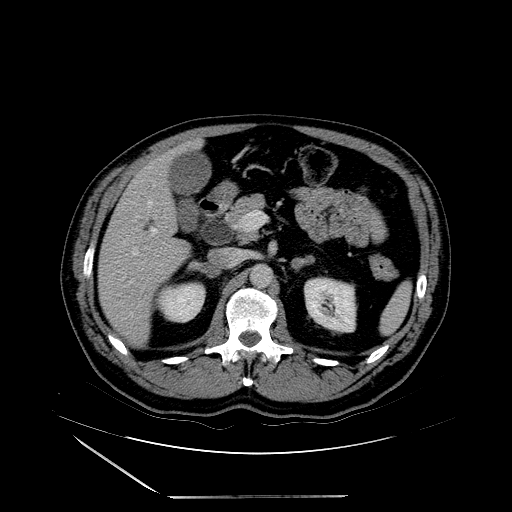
Picture 1: Contrast-enhanced CT, axial slice, soft-tissue window (W 300, L 70).
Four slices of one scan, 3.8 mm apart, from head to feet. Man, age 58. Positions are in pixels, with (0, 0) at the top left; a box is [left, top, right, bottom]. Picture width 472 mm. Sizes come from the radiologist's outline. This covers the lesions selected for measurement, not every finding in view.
FINDINGS: The whole adrenal gland is seen (1.9 cm in long axis); box [200, 263, 219, 277].
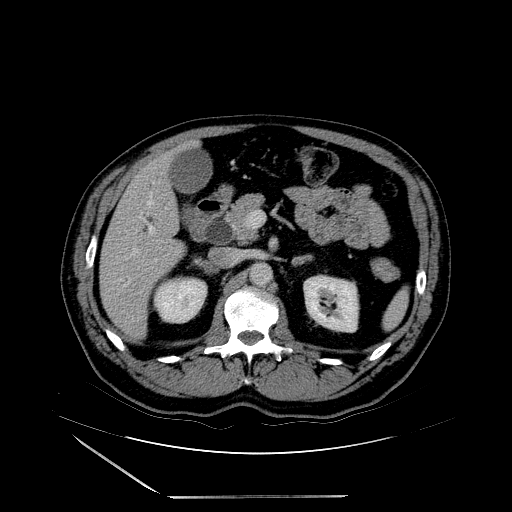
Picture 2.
FINDINGS: The picture shows the whole adrenal gland, 1.6 × 1.1 cm; box [203, 261, 218, 275].
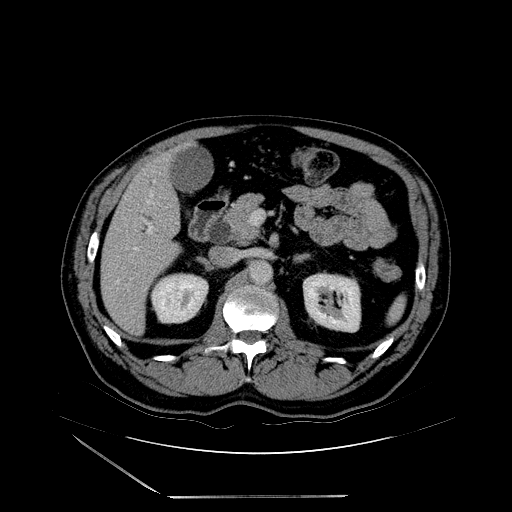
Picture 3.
FINDINGS: Outer part of the mass in the pancreas: 1.1 × 0.8 cm; box [233, 230, 241, 241].
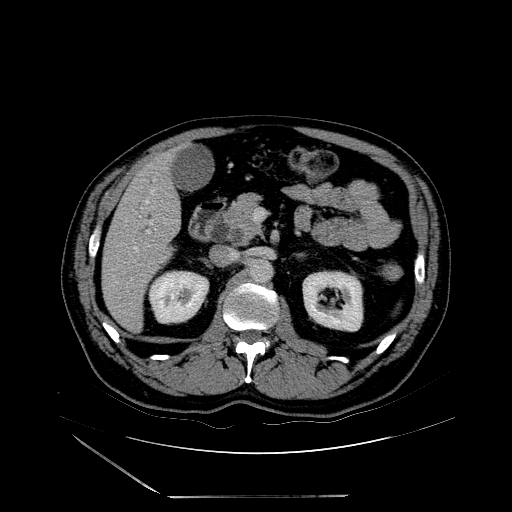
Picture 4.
FINDINGS: Mass in the pancreas: 1.9 cm in long axis; box [229, 227, 245, 246].